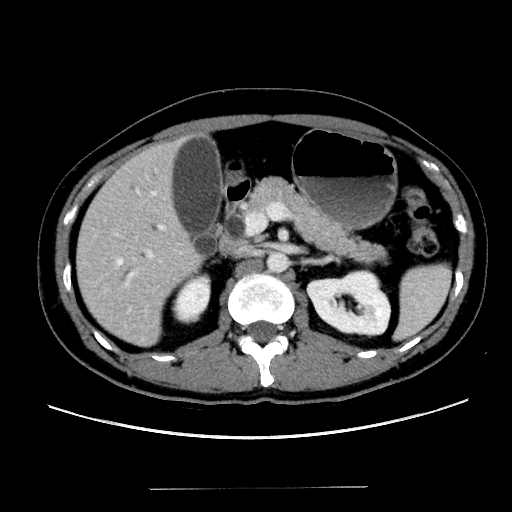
Picture 1: Axial slice of a contrast-enhanced CT, soft-tissue window.
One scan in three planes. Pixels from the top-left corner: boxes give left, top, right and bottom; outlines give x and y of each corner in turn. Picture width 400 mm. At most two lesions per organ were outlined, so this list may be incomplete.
Perihepatic lymph node (no. 1): 16 mm in short axis; <outline>223 235 228 235 235 239 243 239 248 242 248 243 238 247 229 255 221 254 219 248 219 239</outline>.
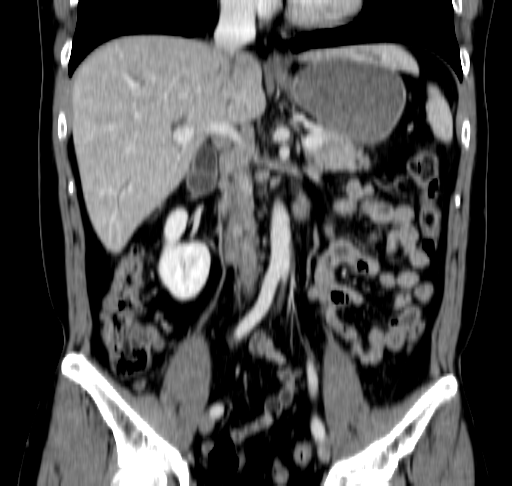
Picture 2: Coronal reformat of a contrast-enhanced CT, soft-tissue window.
Perihepatic lymph node (no. 2): 18 × 13 mm; <outline>215 137 227 137 230 138 232 141 232 145 229 147 228 152 219 152 216 147 213 145 211 138</outline>. Perihepatic lymph node (no. 1) (part 1 of 2): 4 mm in short axis; <outline>222 176 241 176 243 178 239 181 222 181 220 179</outline>. The picture shows a perihepatic lymph node (no. 1) (part 2 of 2), 20 mm in short axis; <outline>232 147 246 147 248 152 244 155 247 157 248 161 245 171 242 172 220 171 219 167 220 154 230 152</outline>.
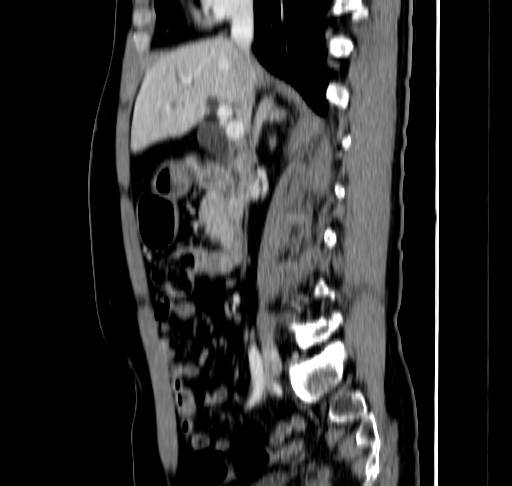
Picture 3: Sagittal reformat of a contrast-enhanced CT, soft-tissue window.
A mass in the pancreas is seen (12 × 9 mm); <box>225 217 236 229</box>. A perihepatic lymph node (no. 2) is seen (15 × 14 mm); <outline>235 138 248 138 249 146 246 152 236 152</outline>. Perihepatic lymph node (no. 1) (part 1 of 2): 17 mm in short axis; <outline>248 147 252 147 254 151 252 156 255 161 252 171 238 171 235 162 236 154 245 152</outline>. The picture shows a perihepatic lymph node (no. 1) (part 2 of 2), 11 × 4 mm; <outline>240 176 252 177 246 181 240 181 238 177</outline>.
Over the whole scan the perihepatic lymph node (no. 1) measures 25 × 16 × 28 mm (long axis, short axis, height), about 4.3 mL.